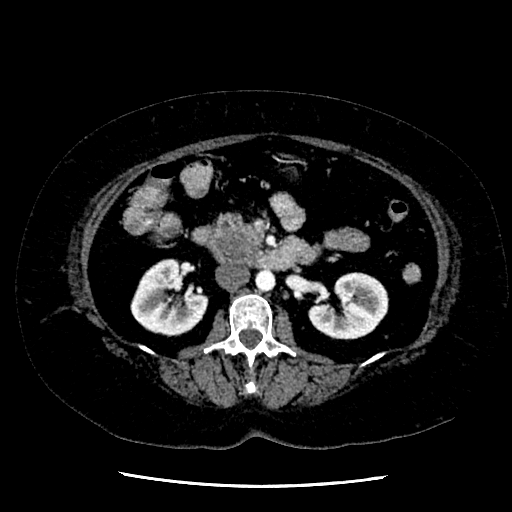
Picture 1: Axial slice of a contrast-enhanced CT (arterial phase), soft-tissue window (W 300, L 70).
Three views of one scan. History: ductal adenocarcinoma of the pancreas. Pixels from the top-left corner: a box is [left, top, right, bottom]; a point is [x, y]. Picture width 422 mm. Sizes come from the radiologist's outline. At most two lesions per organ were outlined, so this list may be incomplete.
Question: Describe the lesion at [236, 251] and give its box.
Answer: Tumor in the head of the pancreas, 39 mm in long axis, mean 60 HU; box [209, 226, 255, 263].
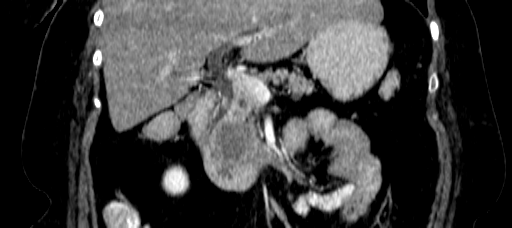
Picture 2: Coronal reformat of a contrast-enhanced CT (arterial phase), soft-tissue window (W 300, L 70).
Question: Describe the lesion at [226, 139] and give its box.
Answer: Tumor in the head of the pancreas, 48 mm in long axis, averaging 60 HU; box [208, 122, 255, 170].
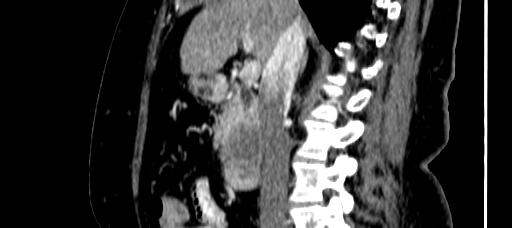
Picture 3: Sagittal reformat of a contrast-enhanced CT (arterial phase), soft-tissue window (W 300, L 70).
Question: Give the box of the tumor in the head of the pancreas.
Answer: Box [223, 122, 263, 170], 45 × 32 mm, averaging 60 HU.
In three dimensions the tumor in the head of the pancreas is 41 × 33 × 40 mm (long axis, short axis, height), with a volume near 30 mL.